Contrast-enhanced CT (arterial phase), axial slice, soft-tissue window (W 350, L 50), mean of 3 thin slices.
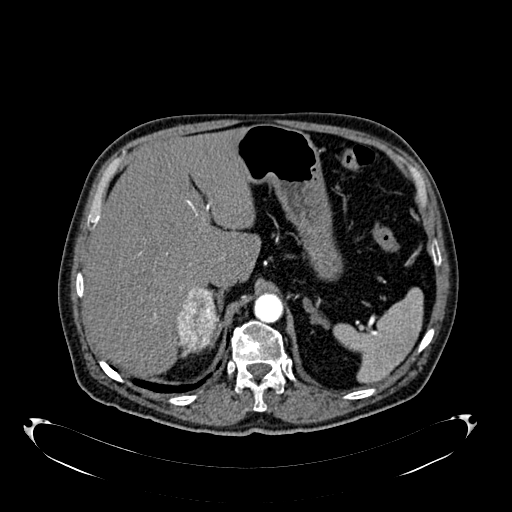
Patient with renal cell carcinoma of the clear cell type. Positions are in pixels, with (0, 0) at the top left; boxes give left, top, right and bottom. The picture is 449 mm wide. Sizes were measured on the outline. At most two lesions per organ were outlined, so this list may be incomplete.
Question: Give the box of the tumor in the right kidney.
Answer: <box>175 288 216 351</box>, 57 mm in long axis, about 105 HU.